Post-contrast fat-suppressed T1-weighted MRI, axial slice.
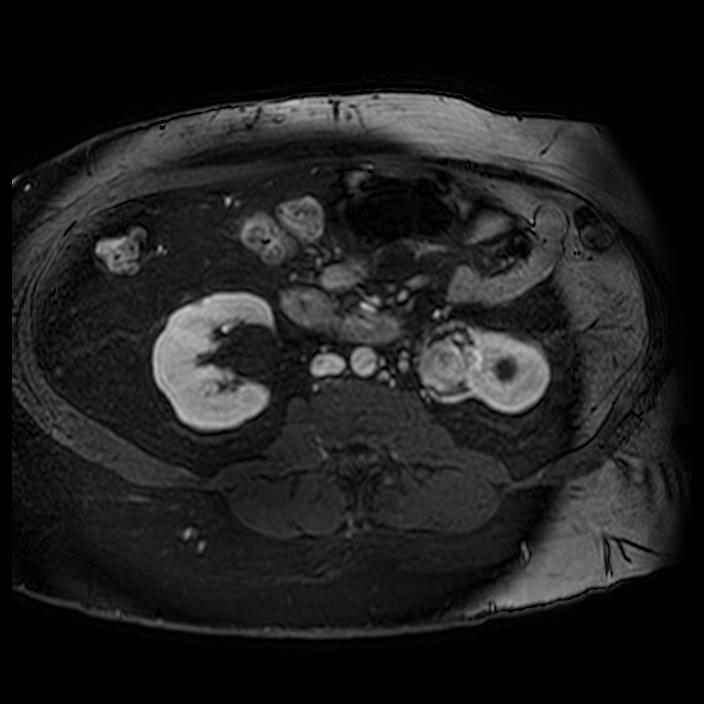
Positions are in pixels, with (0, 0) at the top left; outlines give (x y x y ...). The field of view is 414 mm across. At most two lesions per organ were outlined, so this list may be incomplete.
FINDINGS: The picture shows a left renal mass, 52 × 40 mm; outline (466 318 478 323 484 334 483 369 478 383 467 396 455 401 441 401 423 388 417 371 417 355 423 342 438 327 450 320).
IMPRESSION: The left renal mass proved to be clear cell renal cell carcinoma.